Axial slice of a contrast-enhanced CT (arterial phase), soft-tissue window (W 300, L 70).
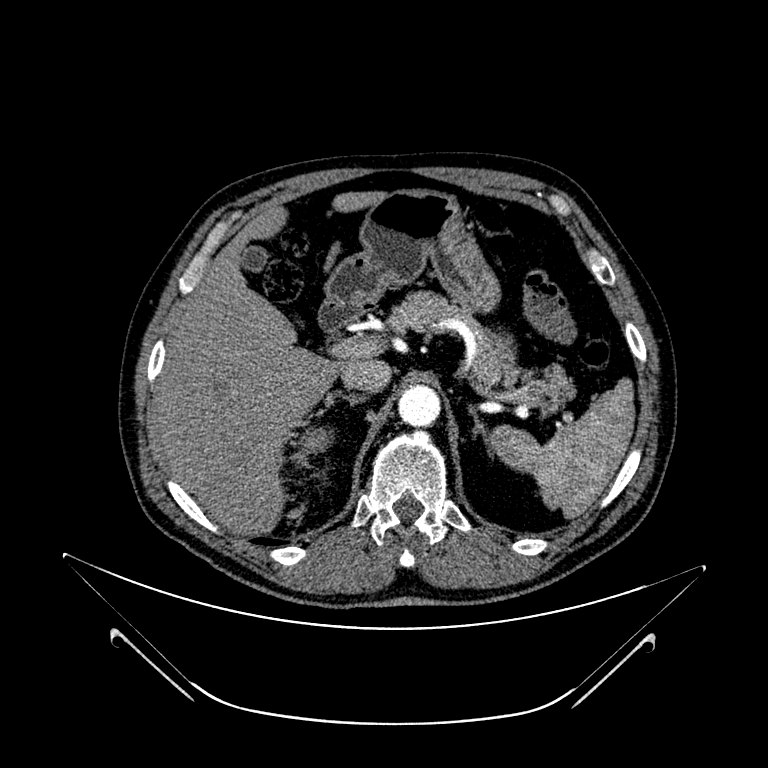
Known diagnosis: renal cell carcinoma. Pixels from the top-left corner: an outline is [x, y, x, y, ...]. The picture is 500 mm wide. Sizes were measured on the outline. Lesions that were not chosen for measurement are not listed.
The picture shows the outer part of the outlined region in the right kidney, 35 × 20 mm; outline [320, 425, 332, 426, 334, 432, 332, 444, 326, 451, 308, 456, 306, 465, 301, 467, 292, 463, 291, 456, 298, 447, 299, 437, 304, 429].